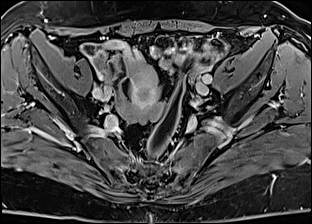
Axial slice of a post-contrast fat-suppressed T1-weighted MRI.
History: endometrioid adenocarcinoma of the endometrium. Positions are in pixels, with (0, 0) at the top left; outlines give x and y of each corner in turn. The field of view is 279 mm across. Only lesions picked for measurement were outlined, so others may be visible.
- Edge of the uterus: 26 × 22 mm; <outline>138 83 148 83 153 85 156 91 156 96 151 107 144 110 137 109 134 105 132 98 132 90 134 86</outline>